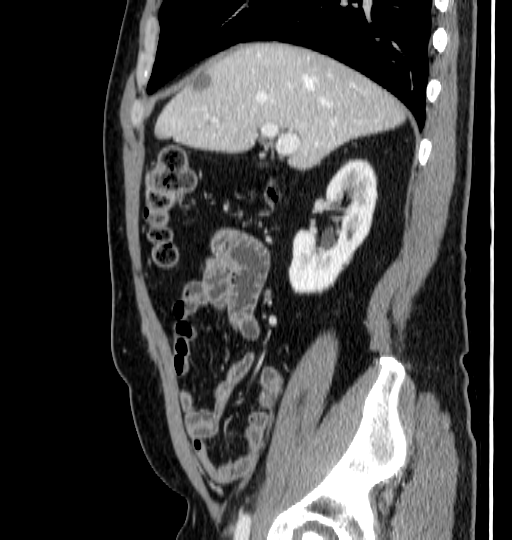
TECHNIQUE: Sagittal reformat of a contrast-enhanced CT (venous phase), soft-tissue window.
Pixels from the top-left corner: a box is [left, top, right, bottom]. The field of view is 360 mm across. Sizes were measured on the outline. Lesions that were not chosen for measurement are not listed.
FINDINGS: The picture shows a lesion in the liver, 2.0 × 1.4 cm; box [188, 71, 212, 93].